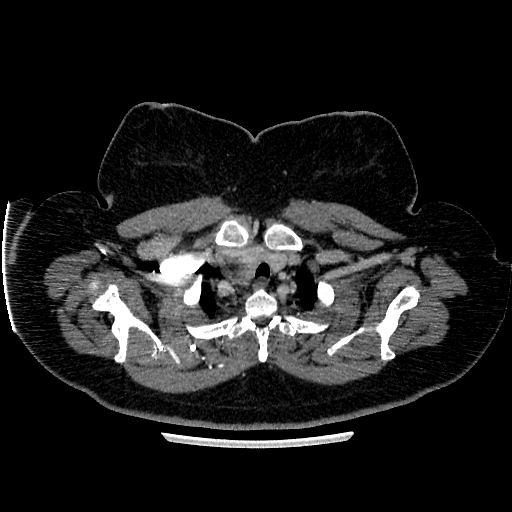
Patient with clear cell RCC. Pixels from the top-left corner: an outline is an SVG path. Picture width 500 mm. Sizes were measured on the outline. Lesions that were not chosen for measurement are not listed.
FINDINGS: Lesion in the thyroid: 4.8 × 4.3 cm; outline M262 246L263 252L248 283L240 284L222 275L216 257L217 249Z.
Contrast-enhanced CT (venous phase), axial slice, soft-tissue window (W 360, L 60).